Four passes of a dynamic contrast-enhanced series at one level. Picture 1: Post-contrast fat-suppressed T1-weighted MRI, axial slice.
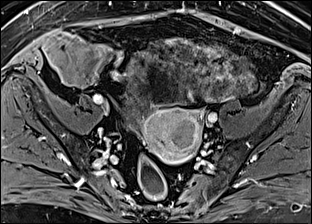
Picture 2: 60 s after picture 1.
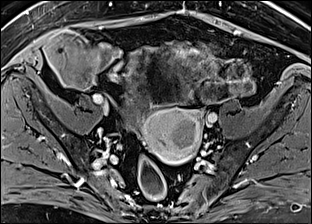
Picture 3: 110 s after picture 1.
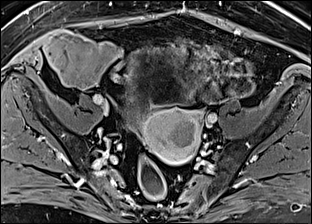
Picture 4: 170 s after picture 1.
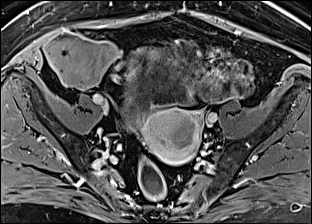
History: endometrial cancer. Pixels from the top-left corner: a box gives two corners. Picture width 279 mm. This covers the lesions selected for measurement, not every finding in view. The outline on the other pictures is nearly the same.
The tumor-bearing uterus is seen (52 mm in long axis); box x1=143 y1=108 x2=200 y2=160.